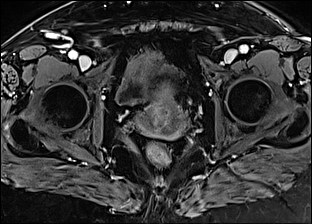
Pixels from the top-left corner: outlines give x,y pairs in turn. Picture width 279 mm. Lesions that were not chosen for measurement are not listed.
FINDINGS: The edge of the uterus is seen (45 × 17 mm); outline (166,81,174,87,167,124,163,129,157,130,151,124,156,88,159,83).
Post-contrast fat-suppressed T1-weighted MRI, axial slice.